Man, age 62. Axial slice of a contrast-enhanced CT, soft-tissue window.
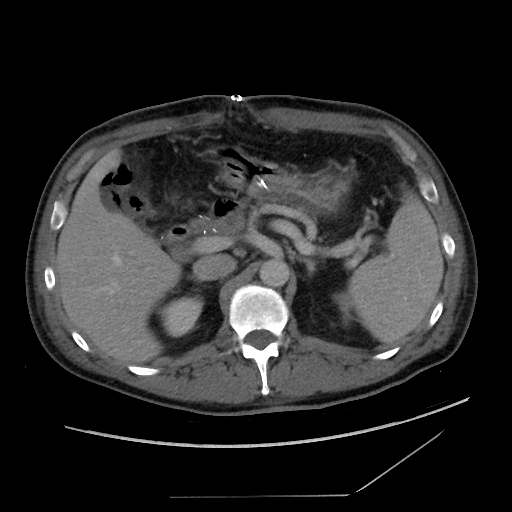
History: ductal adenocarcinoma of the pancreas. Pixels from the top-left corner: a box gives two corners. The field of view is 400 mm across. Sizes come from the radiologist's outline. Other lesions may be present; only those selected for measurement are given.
Selected for measurement: Perihepatic lymph node: 20 × 18 mm; box x1=171 y1=242 x2=193 y2=264.